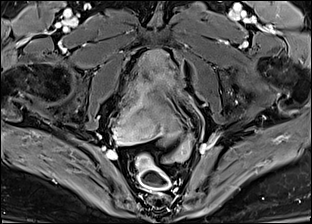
Post-contrast fat-suppressed T1-weighted MRI, oblique axial slice.
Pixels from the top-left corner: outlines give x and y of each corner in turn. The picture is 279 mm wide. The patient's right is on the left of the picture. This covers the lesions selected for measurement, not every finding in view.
- Outer part of the uterus: 3.1 × 2.1 cm; <outline>143 116 151 117 156 123 154 133 148 138 139 140 130 140 125 137 125 130 129 123 138 117</outline>